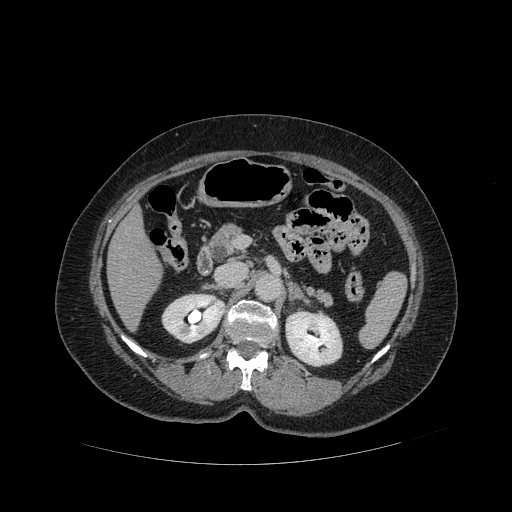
Axial slice of a contrast-enhanced CT (delayed phase), soft-tissue window (W 400, L 50).
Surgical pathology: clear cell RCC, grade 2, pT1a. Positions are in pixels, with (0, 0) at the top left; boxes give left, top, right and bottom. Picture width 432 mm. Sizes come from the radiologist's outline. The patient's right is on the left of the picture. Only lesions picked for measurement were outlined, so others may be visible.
[{"finding": "tumor in the right kidney", "details": "10 × 10 mm, mean 95 HU", "box": "<box>179 325 190 335</box>"}]